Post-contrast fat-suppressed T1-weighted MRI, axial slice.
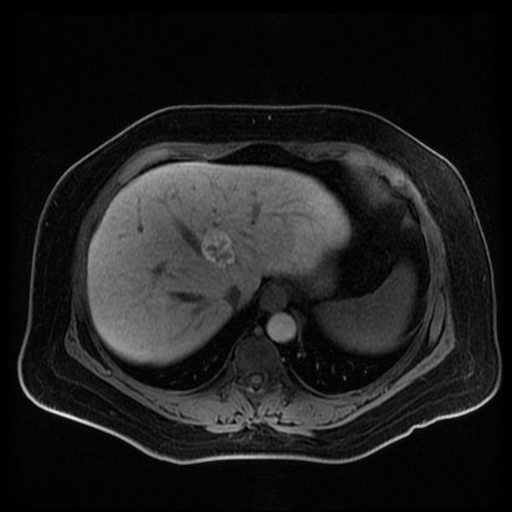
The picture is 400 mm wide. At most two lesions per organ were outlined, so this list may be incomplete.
FINDINGS: Mass in the liver: 3.1 cm in long axis.